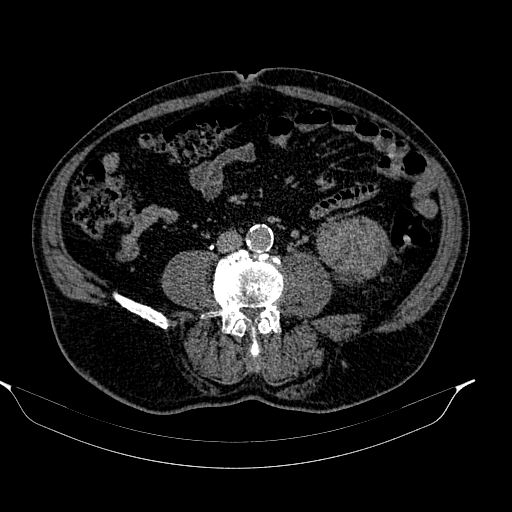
Picture 1: Contrast-enhanced CT, axial slice, soft-tissue window (W 400, L 90).
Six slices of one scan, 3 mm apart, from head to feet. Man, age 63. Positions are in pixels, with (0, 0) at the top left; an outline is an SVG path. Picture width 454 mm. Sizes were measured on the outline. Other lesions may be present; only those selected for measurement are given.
- Left renal mass: 66 × 56 mm; outline M352 216H364L377 221L383 229L388 244L386 262L375 273L365 277H350L332 270L321 260L317 250V236L322 225Z
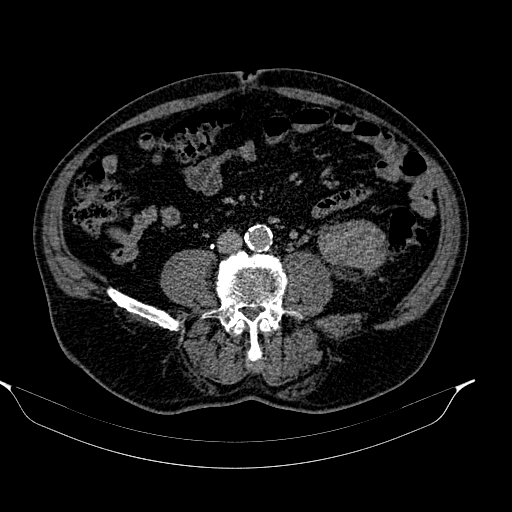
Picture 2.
- Left renal mass: 63 mm in long axis; outline M363 220L380 229L384 236L386 247L384 259L377 269L369 272L357 266L337 265L326 260L321 255L317 243L322 226L337 221Z
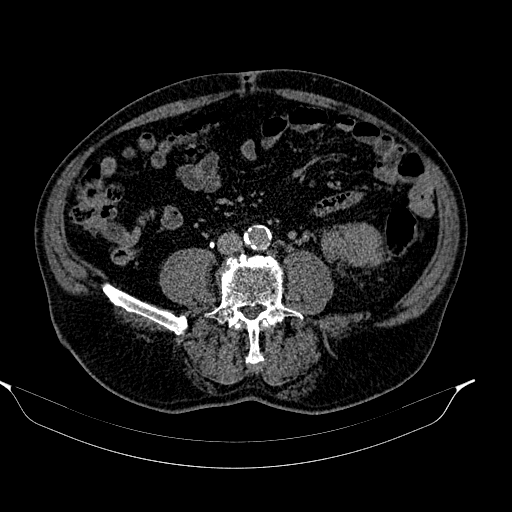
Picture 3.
- Left renal mass: 58 × 39 mm; outline M339 223L366 224L375 229L380 237L381 261L374 265L331 260L323 253L321 247V237L324 230Z
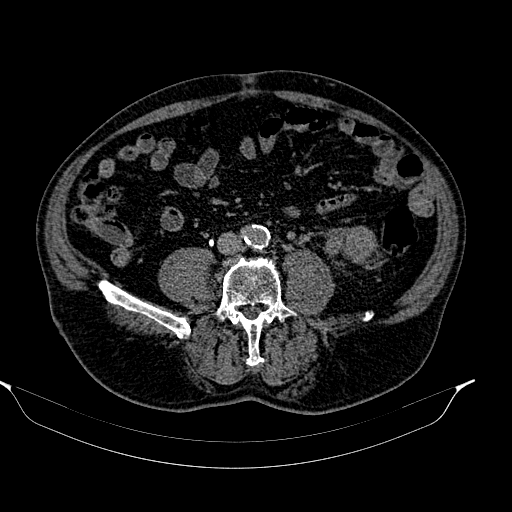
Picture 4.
- Outer part of the left renal mass: 48 × 32 mm; outline M363 226L375 234L376 249L369 259L354 261L347 258L341 251L333 254L326 252L324 247L325 237L329 230L336 227Z
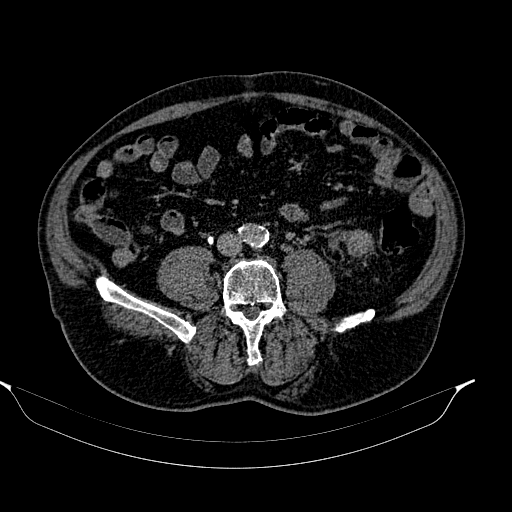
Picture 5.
- Edge of the left renal mass: 42 mm in long axis; outline M359 228L364 229L370 232L373 240V245L371 251L367 255L361 257L354 256L349 253L347 247L346 242L345 240L340 241L333 248H329L327 245L328 236L333 232H351Z
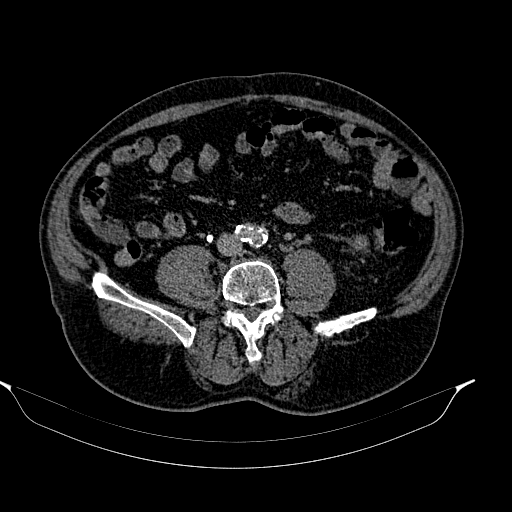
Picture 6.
- Outer part of the left renal mass: 20 × 17 mm; outline M356 234H362L368 237L369 242L365 251L358 252L355 251L348 245V241L349 238Z
Pathology of the left renal mass: clear cell RCC.